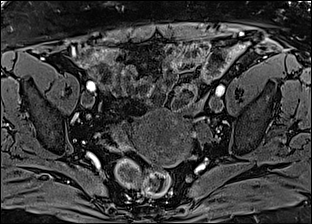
Picture 1: Axial slice of a post-contrast fat-suppressed T1-weighted MRI.
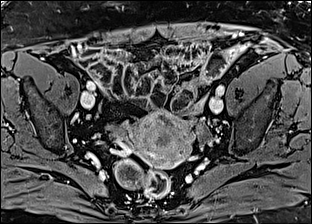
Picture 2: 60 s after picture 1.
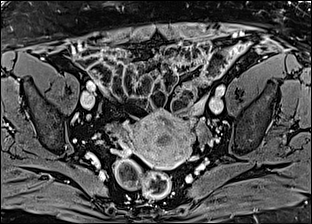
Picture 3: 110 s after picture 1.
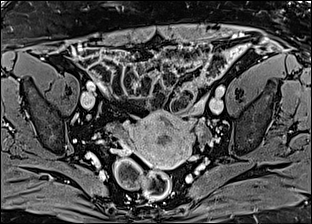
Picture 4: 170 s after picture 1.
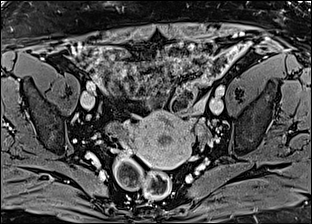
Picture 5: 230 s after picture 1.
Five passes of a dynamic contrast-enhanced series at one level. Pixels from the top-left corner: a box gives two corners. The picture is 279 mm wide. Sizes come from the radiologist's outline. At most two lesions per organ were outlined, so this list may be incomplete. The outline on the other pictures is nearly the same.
FINDINGS: Uterus with the tumor inside it: 55 mm in long axis; box x1=132 y1=110 x2=192 y2=169.
Signal of the uterus with the tumor inside it, relative to picture 1: 1.9× on picture 2, 2.0× on picture 3, 2.1× on picture 4 and 2.1× on picture 5.
IMPRESSION: Tissue diagnosis of the tumor in the uterus: endometrioid adenocarcinoma of the endometrium.